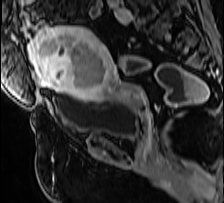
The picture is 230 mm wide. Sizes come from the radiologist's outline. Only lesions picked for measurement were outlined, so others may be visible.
Tumor-bearing uterus: 14.2 × 7.5 cm.
Pathology of the tumor in the uterus: endometrial carcinoma, endometrioid type.
Sagittal reformat of a post-contrast fat-suppressed T1-weighted MRI.